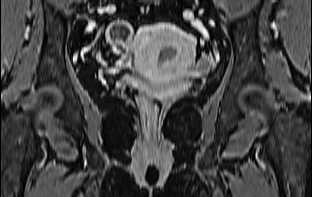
Post-contrast fat-suppressed T1-weighted MRI, coronal reformat.
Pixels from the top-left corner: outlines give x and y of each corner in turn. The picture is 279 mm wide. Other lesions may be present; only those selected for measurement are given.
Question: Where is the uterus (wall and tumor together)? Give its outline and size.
Answer: <outline>161 20 173 22 196 38 193 66 170 84 150 84 137 70 128 51 140 25</outline>, 6.2 cm in long axis.
The tumor in the uterus proved to be endometrioid endometrial carcinoma.